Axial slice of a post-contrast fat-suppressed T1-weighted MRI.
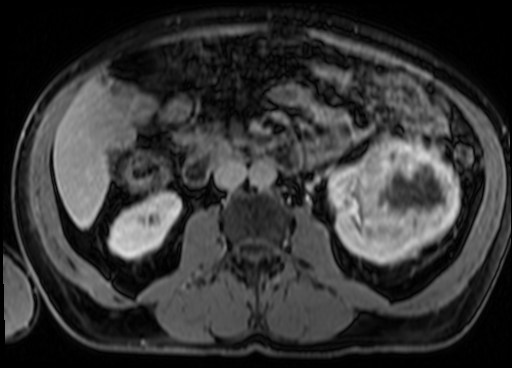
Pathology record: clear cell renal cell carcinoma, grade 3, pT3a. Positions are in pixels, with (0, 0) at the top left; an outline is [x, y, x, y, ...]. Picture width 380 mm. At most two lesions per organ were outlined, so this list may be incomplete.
The picture shows a tumor in the left kidney, 86 × 77 mm; outline [394, 136, 415, 144, 431, 153, 456, 173, 458, 180, 458, 206, 453, 223, 448, 230, 436, 236, 417, 240, 385, 241, 377, 239, 364, 228, 360, 220, 360, 161, 366, 150, 378, 138].